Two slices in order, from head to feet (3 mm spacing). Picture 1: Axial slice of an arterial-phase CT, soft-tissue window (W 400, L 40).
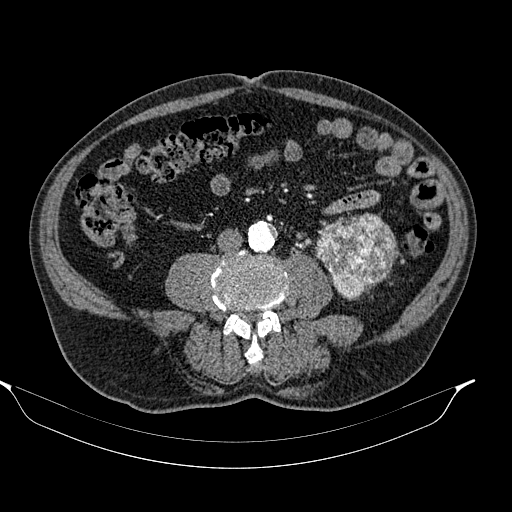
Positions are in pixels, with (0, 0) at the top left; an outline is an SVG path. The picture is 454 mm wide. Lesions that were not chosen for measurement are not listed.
- Mass in the left kidney: 73 × 59 mm, averaging 80 HU; outline M369 214L377 217L389 227L396 244V255L390 274L383 280L371 283L330 269L320 262L315 250V241L321 228L339 218Z
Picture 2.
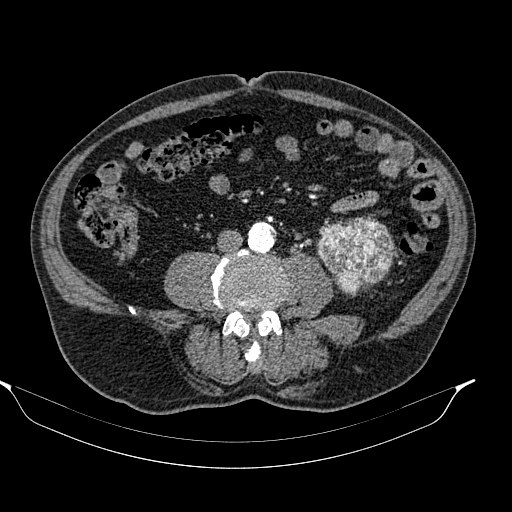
- Mass in the left kidney: 70 × 55 mm, averaging 95 HU; outline M364 216L378 221L391 236L394 249L391 265L386 275L378 280L369 281L339 271L326 263L319 254L318 240L326 226L353 217Z
The mass in the left kidney proved to be clear cell RCC.